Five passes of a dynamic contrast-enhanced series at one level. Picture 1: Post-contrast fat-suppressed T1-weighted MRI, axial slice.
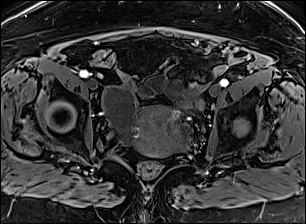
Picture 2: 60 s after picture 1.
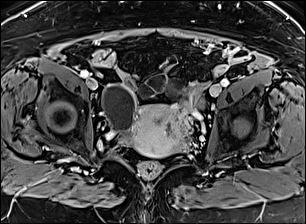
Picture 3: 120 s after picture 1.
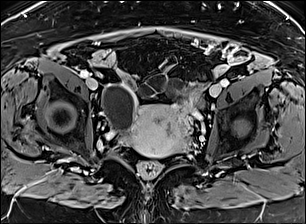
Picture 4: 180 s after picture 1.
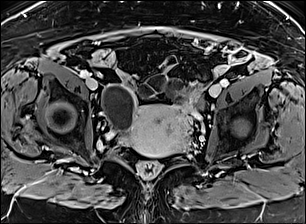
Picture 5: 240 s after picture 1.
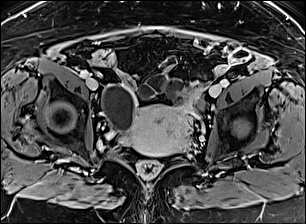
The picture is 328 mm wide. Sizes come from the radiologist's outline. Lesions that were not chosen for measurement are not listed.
| Finding | Details |
|---|---|
| Mass in the right ovary | 62 × 36 mm |
| Tumor in the uterus | 48 mm in long axis |
| Lesion in the left ovary (part 1 of 2) | 53 mm in long axis |
| Lesion in the left ovary (part 2 of 2) | 17 × 9 mm |
The tumor in the uterus proved to be endometrial carcinoma, endometrioid type.